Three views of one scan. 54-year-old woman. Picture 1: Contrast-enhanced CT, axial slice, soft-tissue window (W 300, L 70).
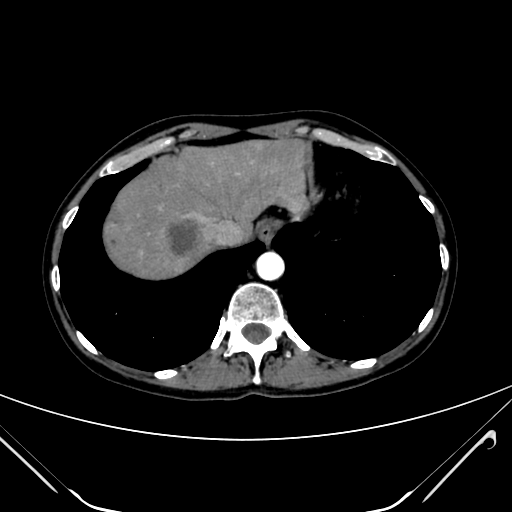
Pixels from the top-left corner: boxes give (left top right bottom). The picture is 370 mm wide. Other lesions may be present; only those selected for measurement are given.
[{"finding": "mass in the liver", "details": "34 mm in long axis, averaging 40 HU", "box": "(162 215 204 258)"}]
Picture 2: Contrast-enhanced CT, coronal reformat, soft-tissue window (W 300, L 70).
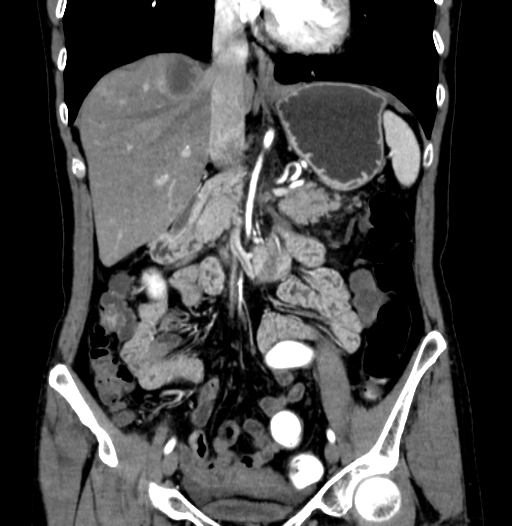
[{"finding": "mass in the liver", "details": "34 × 31 mm, about 40 HU", "box": "(161 55 204 97)"}]
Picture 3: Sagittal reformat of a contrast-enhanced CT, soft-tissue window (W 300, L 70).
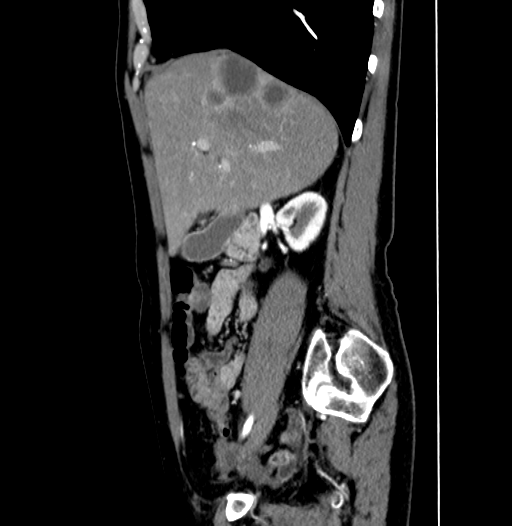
[{"finding": "mass in the liver", "details": "36 × 30 mm, mean 30 HU", "box": "(214 55 260 97)"}, {"finding": "hepatic lesion", "details": "25 × 22 mm, averaging 35 HU", "box": "(258 82 289 110)"}]
Whole mass in the liver: 37 × 32 × 31 mm (long axis, short axis, height); volume about 18 mL.